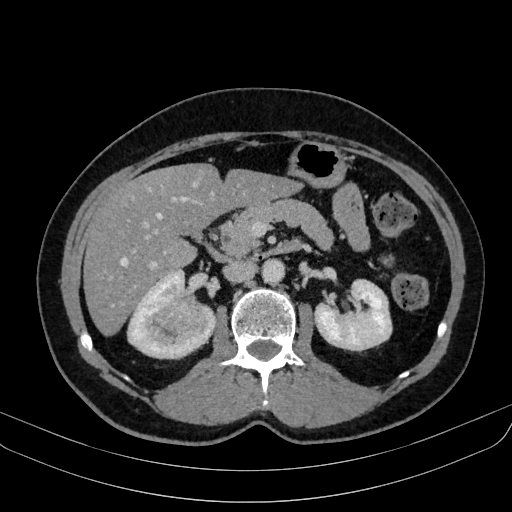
Picture 1: Contrast-enhanced CT (venous phase), axial slice, soft-tissue window (W 350, L 50).
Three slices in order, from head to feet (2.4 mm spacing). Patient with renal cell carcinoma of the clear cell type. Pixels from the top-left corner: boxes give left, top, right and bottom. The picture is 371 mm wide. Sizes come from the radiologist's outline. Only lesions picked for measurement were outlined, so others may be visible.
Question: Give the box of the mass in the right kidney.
Answer: <box>159 297 201 332</box>, 3.1 cm in long axis, averaging 90 HU.
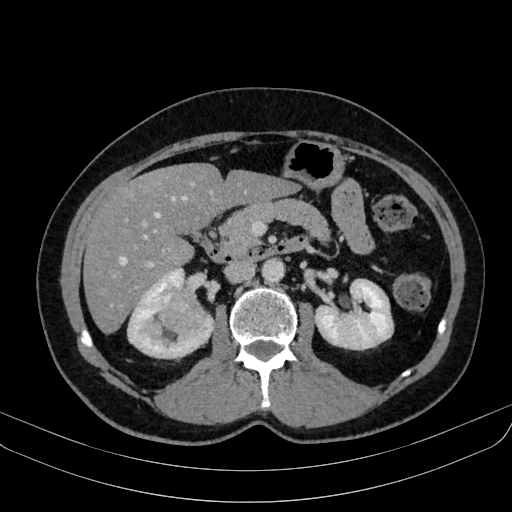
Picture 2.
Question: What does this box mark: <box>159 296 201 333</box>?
Answer: Mass in the right kidney, 3.1 cm in long axis, averaging 90 HU.
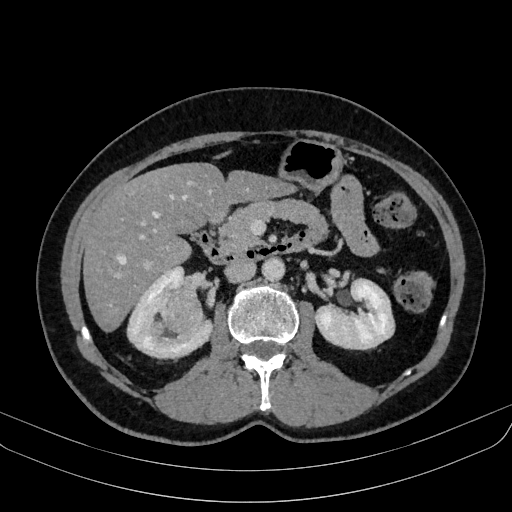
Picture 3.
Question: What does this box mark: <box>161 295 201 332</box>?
Answer: Mass in the right kidney, 3.0 cm in long axis, averaging 90 HU.